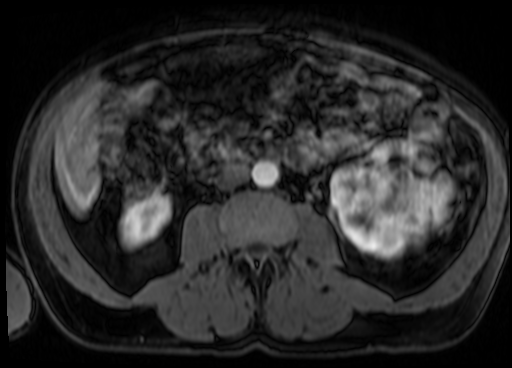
Picture 1: Post-contrast fat-suppressed T1-weighted MRI, axial slice.
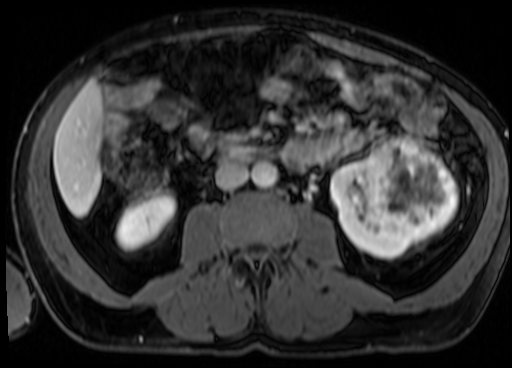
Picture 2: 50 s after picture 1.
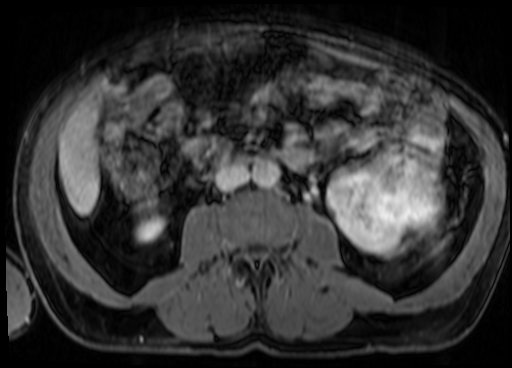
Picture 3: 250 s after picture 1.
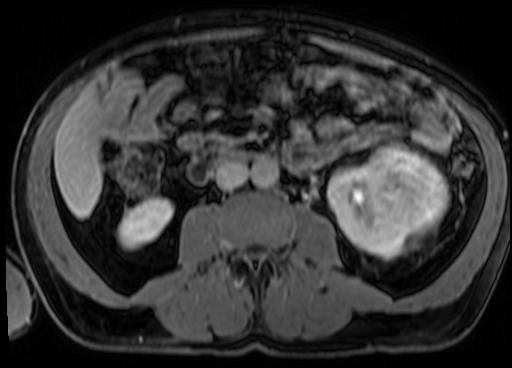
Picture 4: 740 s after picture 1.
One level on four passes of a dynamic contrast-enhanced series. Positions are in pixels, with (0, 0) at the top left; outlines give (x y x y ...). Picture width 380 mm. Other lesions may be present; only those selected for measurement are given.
- Mass in the left kidney: 65 × 58 mm; outline (394 150 417 158 435 170 443 179 443 200 437 217 428 223 391 228 377 224 367 214 366 206 367 164 381 152)
Tissue diagnosis of the mass in the left kidney: renal cell carcinoma of the clear cell type.